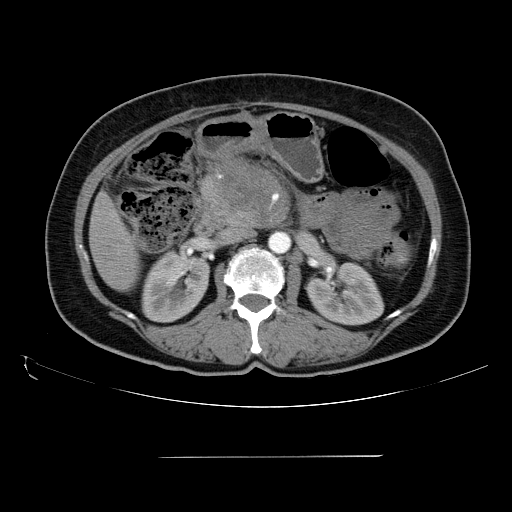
Axial slice of a contrast-enhanced CT, soft-tissue window (W 350, L 50).
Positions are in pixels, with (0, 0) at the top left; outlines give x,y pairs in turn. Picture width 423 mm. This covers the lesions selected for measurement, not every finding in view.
- Pancreatic head mass: 74 mm in long axis, about 55 HU; outline (223,156,232,156,249,162,275,177,290,201,290,210,281,225,259,228,225,226,218,223,215,213,214,174)
The pancreatic head mass proved to be pancreatic ductal adenocarcinoma.